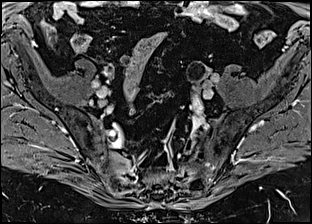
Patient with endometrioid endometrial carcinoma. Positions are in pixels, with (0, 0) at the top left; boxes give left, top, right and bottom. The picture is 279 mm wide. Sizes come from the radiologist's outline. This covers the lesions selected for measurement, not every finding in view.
FINDINGS: The picture shows the region outlined as a left pelvic lymph node, <box>186 61 206 82</box>.
Axial slice of a post-contrast fat-suppressed T1-weighted MRI.